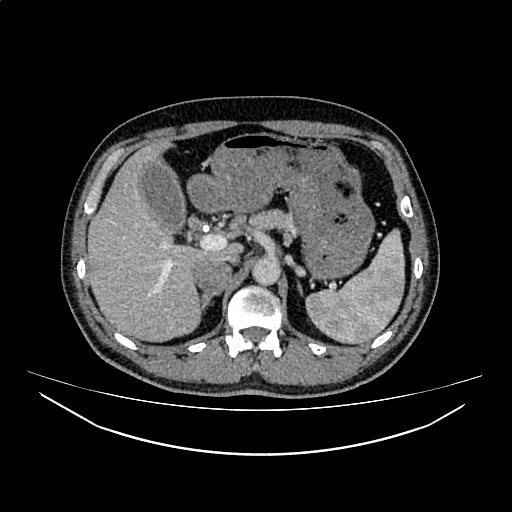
Picture 1: Contrast-enhanced CT, axial slice, soft-tissue window (W 350, L 50).
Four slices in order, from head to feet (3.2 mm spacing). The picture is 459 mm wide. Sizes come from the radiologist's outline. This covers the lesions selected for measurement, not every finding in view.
Measured lesion:
- Right adrenal mass: 34 mm in long axis
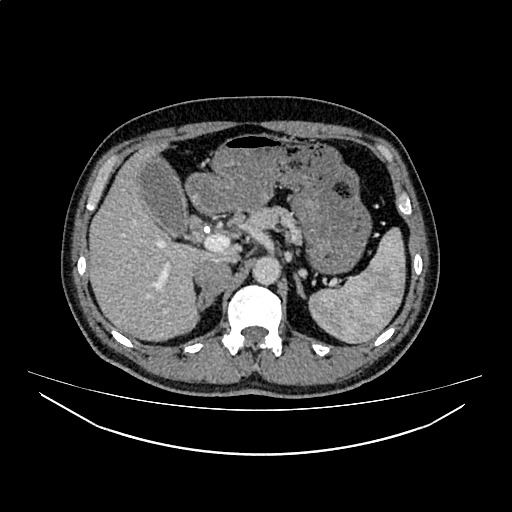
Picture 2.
- Right adrenal mass: 35 × 32 mm
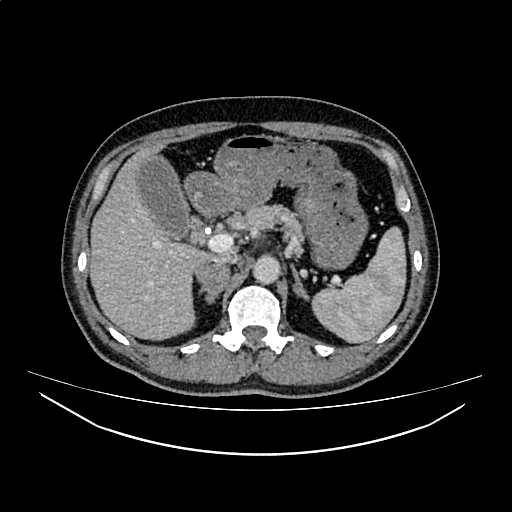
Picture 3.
| Finding | Details |
|---|---|
| Right adrenal mass | 32 × 30 mm |
| Mass in the left adrenal gland | 20 × 10 mm |
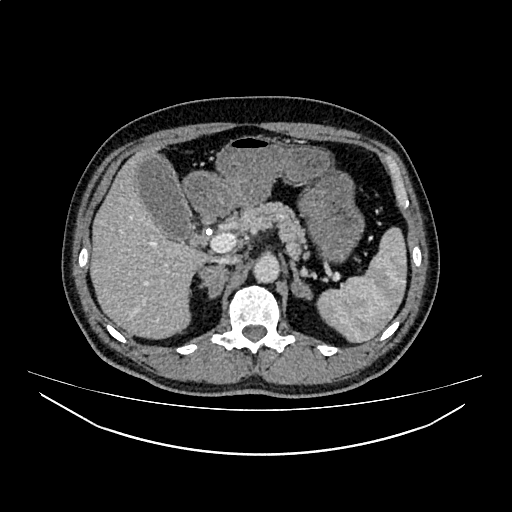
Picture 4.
| Finding | Details |
|---|---|
| Right adrenal mass | 28 × 21 mm |
| Mass in the left adrenal gland | 23 mm in long axis |